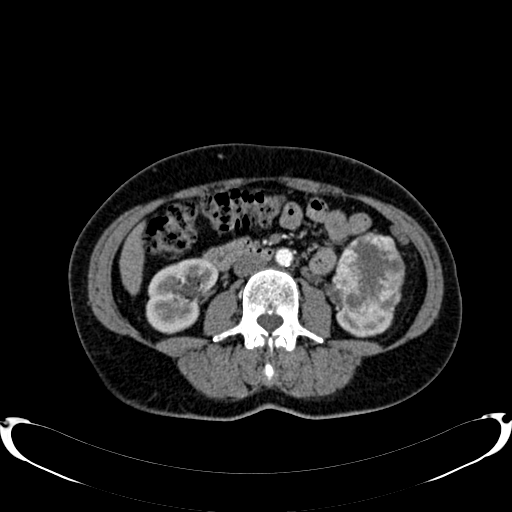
Picture 1: Contrast-enhanced CT, axial slice, soft-tissue window (W 360, L 60), mean of 3 thin slices.
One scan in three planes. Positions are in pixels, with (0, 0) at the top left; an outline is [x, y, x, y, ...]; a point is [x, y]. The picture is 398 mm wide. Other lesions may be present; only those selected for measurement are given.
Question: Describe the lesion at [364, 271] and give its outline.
Answer: Mass in the left kidney, 63 × 52 mm; outline [360, 235, 389, 236, 403, 262, 403, 274, 391, 296, 369, 309, 357, 310, 350, 307, 335, 283, 340, 254].
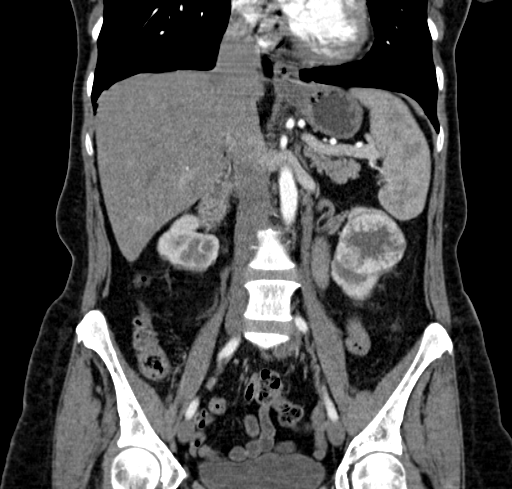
Picture 2: Contrast-enhanced CT, coronal reformat, soft-tissue window (W 360, L 60).
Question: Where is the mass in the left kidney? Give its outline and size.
Answer: Outline [358, 216, 387, 216, 404, 235, 402, 254, 391, 268, 381, 272, 352, 272, 337, 259, 335, 250, 338, 233], 56 × 47 mm.
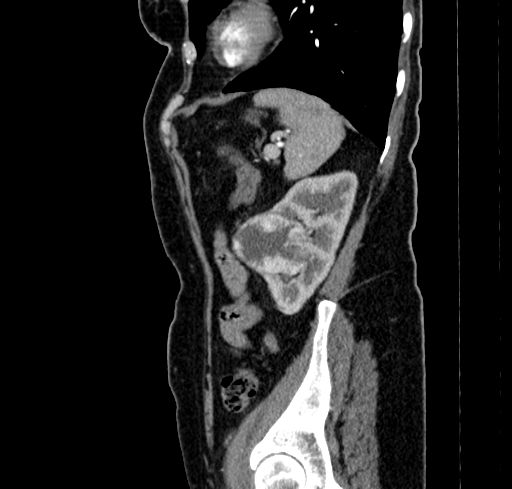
Picture 3: Contrast-enhanced CT, sagittal reformat, soft-tissue window.
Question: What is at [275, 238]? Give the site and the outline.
Answer: Mass in the left kidney, 64 mm in long axis; outline [258, 214, 278, 215, 301, 225, 311, 259, 295, 274, 256, 271, 233, 249, 232, 242, 238, 225].
Over the whole scan the mass in the left kidney measures 63 × 52 mm across and 49 mm from top to bottom, about 78 mL.
The mass in the left kidney proved to be clear cell renal cell carcinoma.